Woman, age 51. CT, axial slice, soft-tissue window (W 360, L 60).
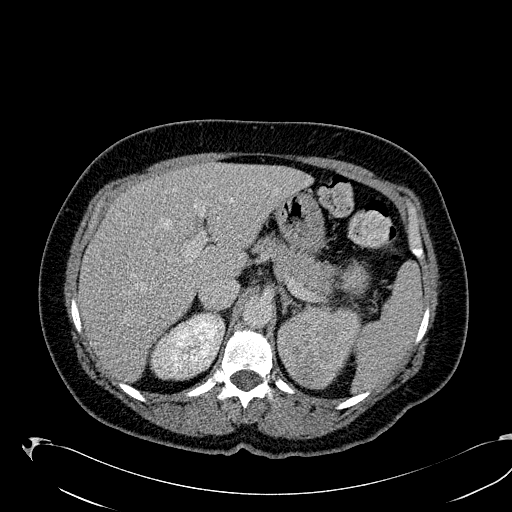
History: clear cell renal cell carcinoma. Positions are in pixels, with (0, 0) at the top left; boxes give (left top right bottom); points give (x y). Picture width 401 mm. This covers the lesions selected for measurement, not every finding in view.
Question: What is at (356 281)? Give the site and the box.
Answer: Outer part of the left renal mass, 28 × 22 mm; box (342 261 369 295).